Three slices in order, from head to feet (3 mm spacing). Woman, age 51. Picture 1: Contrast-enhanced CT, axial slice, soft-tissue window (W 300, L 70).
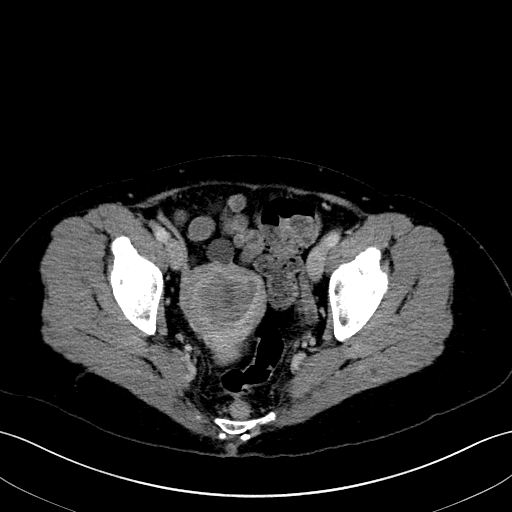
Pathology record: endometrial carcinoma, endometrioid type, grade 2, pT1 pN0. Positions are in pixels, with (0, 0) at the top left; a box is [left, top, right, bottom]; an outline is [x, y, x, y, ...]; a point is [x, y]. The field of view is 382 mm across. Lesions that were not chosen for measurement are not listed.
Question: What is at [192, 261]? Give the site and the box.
Answer: Tumor-bearing uterus (part 1 of 2), 8 × 7 mm; box [188, 255, 197, 264].
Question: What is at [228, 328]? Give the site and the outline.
Answer: Tumor-bearing uterus (part 2 of 2), 94 × 65 mm, averaging 65 HU; outline [220, 238, 228, 240, 232, 246, 231, 263, 254, 272, 260, 277, 265, 289, 265, 307, 262, 314, 241, 342, 235, 361, 223, 364, 214, 361, 210, 347, 190, 325, 179, 299, 181, 283, 184, 275, 193, 268, 210, 262, 206, 249, 212, 240].
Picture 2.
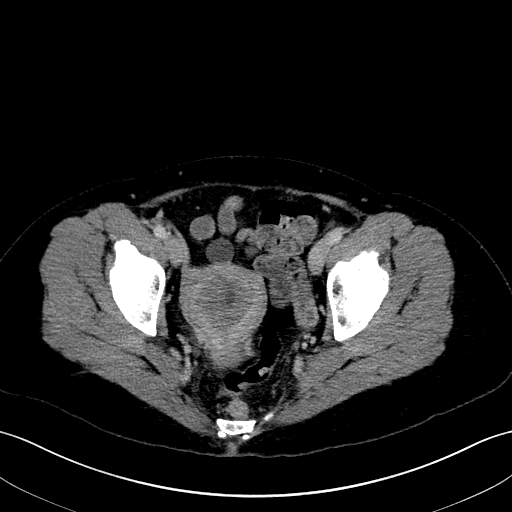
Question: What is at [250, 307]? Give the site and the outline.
Answer: Tumor-bearing uterus, 97 mm in long axis, averaging 65 HU; outline [217, 238, 227, 239, 232, 243, 230, 263, 259, 274, 267, 291, 266, 310, 245, 341, 239, 362, 231, 367, 219, 367, 212, 362, 206, 346, 180, 311, 178, 302, 183, 274, 192, 267, 211, 264, 205, 255, 205, 249, 210, 240].
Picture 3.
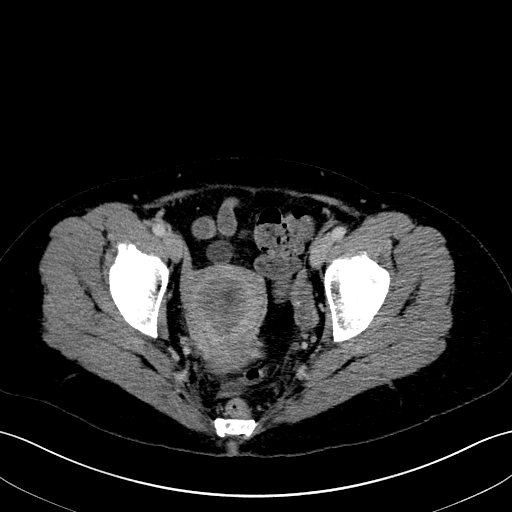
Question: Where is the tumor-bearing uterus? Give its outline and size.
Answer: Outline [215, 240, 231, 243, 230, 263, 258, 273, 266, 287, 264, 318, 247, 338, 238, 365, 231, 371, 214, 371, 207, 366, 203, 353, 186, 323, 180, 295, 181, 277, 195, 269, 213, 266, 206, 256, 206, 249], 99 × 64 mm, mean 65 HU.